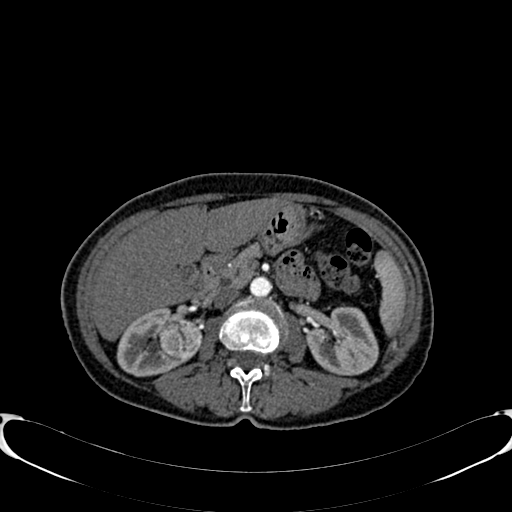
Contrast-enhanced CT (arterial phase), axial slice, soft-tissue window (W 450, L 110).
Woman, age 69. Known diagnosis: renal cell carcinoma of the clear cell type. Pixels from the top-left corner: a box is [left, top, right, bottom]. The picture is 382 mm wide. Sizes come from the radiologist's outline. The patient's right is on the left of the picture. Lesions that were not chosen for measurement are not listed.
A mass in the right kidney is seen (32 × 29 mm); box [159, 320, 200, 358].